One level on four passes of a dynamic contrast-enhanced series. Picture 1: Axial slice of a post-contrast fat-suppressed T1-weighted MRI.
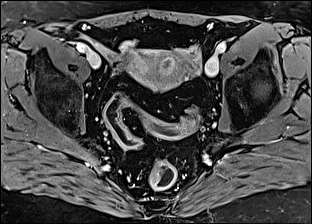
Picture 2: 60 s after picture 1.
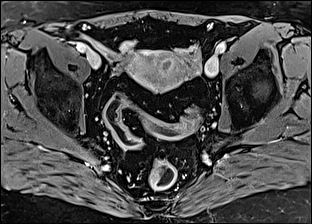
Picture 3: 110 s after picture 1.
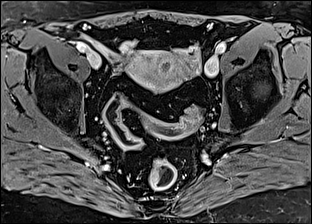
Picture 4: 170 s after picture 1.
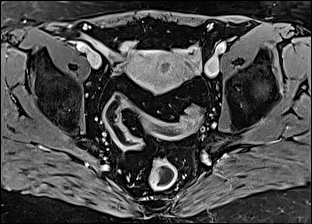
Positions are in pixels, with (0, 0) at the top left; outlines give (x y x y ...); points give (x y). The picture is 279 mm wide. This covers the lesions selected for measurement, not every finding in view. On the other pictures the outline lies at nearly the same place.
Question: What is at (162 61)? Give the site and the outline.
Answer: Tumor-bearing uterus, 5.8 × 3.9 cm; outline (131 49 157 50 182 57 188 70 179 85 166 92 156 94 127 75 124 67 128 51).
Pathology of the tumor in the uterus: endometrioid endometrial carcinoma.